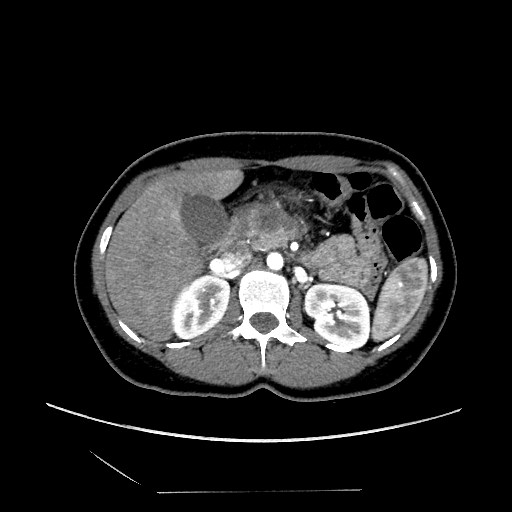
Picture 1: Axial slice of a contrast-enhanced CT (arterial phase), soft-tissue window (W 300, L 70).
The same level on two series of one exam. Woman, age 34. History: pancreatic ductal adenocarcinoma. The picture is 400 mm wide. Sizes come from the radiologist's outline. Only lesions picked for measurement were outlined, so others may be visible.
FINDINGS: A tumor in the head of the pancreas is seen (24 mm in long axis, mean 50 HU).
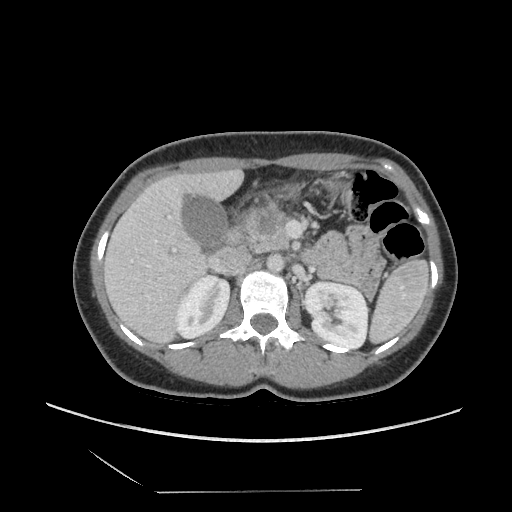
Picture 2: Contrast-enhanced CT (venous phase), axial slice, soft-tissue window (W 400, L 40).
FINDINGS: A tumor in the head of the pancreas is seen (23 × 22 mm, mean 60 HU).
Mean attenuation of the tumor in the head of the pancreas: 50 HU on picture 1 (arterial phase) and 60 HU on picture 2 (venous phase).